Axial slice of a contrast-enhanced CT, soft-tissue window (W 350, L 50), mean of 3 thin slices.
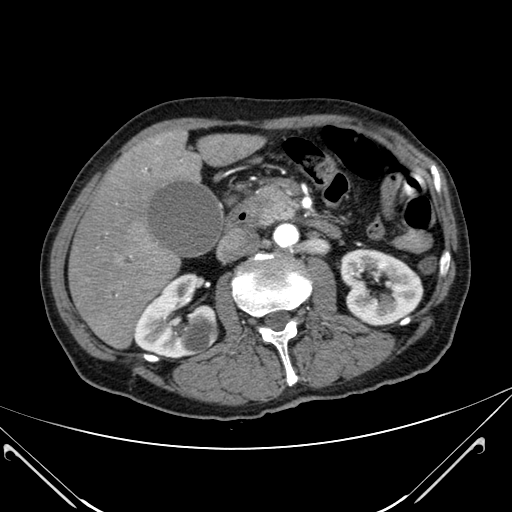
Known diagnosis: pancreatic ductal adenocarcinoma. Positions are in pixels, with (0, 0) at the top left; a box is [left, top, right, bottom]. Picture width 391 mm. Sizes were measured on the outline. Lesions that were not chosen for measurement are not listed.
A pancreatic head mass is seen (18 × 16 mm, about 65 HU); box [252, 190, 274, 210].